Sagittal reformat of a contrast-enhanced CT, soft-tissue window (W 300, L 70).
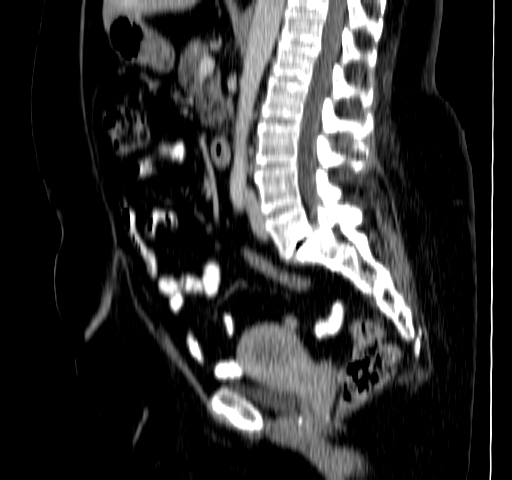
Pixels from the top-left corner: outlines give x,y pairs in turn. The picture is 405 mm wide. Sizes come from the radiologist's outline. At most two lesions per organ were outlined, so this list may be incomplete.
The picture shows an endometrial mass, 62 mm in long axis, averaging 65 HU; outline (260,335,283,335,289,342,292,358,301,371,313,377,313,387,301,387,293,373,277,365,255,365,247,349,248,344).
Tissue diagnosis of the endometrial mass: endometrioid adenocarcinoma of the endometrium.